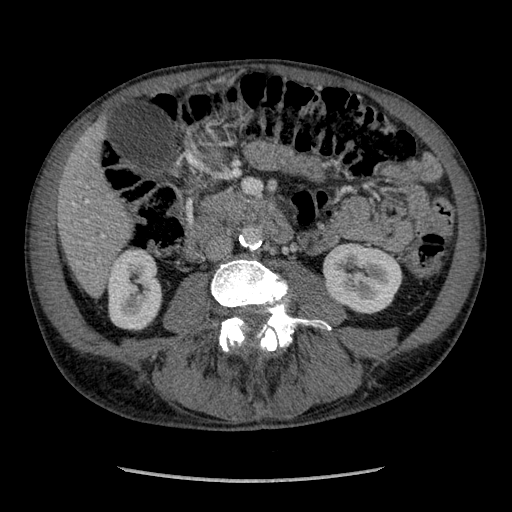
Picture 1: Contrast-enhanced CT (venous phase), axial slice, soft-tissue window.
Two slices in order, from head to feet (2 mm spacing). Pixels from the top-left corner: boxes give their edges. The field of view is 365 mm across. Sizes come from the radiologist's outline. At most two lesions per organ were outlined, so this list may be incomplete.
- Tumor in the head of the pancreas: 4.0 cm in long axis; box (left=203, top=191, right=256, bottom=227)
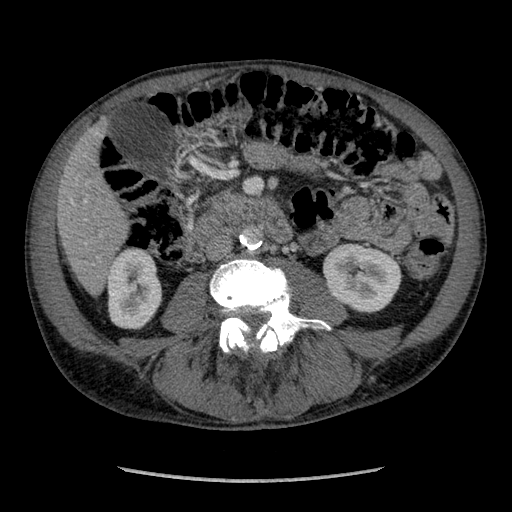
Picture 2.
- Tumor in the head of the pancreas: 3.7 cm in long axis; box (left=209, top=191, right=256, bottom=226)
The tumor in the head of the pancreas proved to be ductal adenocarcinoma of the pancreas.